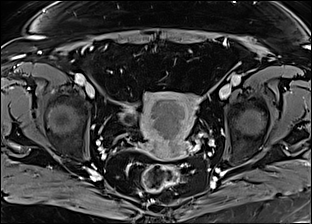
Picture 1: Post-contrast fat-suppressed T1-weighted MRI, axial slice. 279 mm wide.
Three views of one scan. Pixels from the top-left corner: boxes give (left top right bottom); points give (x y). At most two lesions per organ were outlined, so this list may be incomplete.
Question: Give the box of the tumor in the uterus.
Answer: Box (150 97 185 140), 4.1 × 3.2 cm.
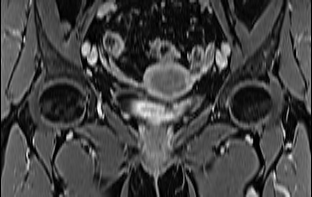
Picture 2: Coronal reformat of a post-contrast fat-suppressed T1-weighted MRI. 279 mm wide.
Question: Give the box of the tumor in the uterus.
Answer: Box (151 65 186 97), 3.3 × 2.9 cm.
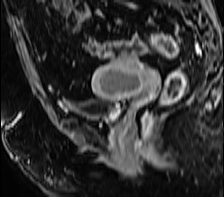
Picture 3: Sagittal reformat of a post-contrast fat-suppressed T1-weighted MRI. 200 mm wide.
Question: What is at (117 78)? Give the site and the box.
Answer: Tumor in the uterus, 4.6 cm in long axis; box (98 58 143 97).
In three dimensions the tumor in the uterus is 4.1 × 3.2 cm across and 3.6 cm from top to bottom, with a volume near 20 mL.
The tumor in the uterus proved to be endometrial carcinoma, endometrioid type.